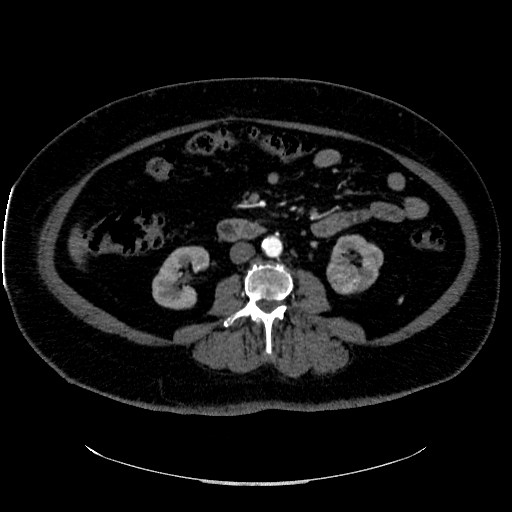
Picture 1: Axial slice of an arterial-phase CT, soft-tissue window (W 400, L 90), mean of 3 thin slices.
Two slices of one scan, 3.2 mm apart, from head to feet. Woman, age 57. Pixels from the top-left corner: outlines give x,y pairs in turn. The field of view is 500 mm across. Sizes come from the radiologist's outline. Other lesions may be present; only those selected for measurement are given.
FINDINGS: A mass in the left kidney is seen (38 × 31 mm, averaging 85 HU); outline (336,258,342,258,350,262,357,268,359,273,359,287,350,294,340,293,331,286,328,279,327,267,331,260).
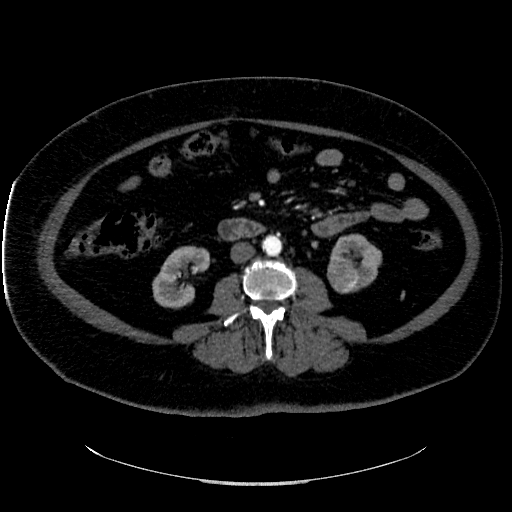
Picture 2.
FINDINGS: Mass in the left kidney: 37 × 30 mm, about 80 HU; outline (335,257,343,257,351,261,358,273,359,279,357,286,349,292,338,291,331,286,327,274,327,267,329,261).
IMPRESSION: Pathology of the mass in the left kidney: clear cell RCC.